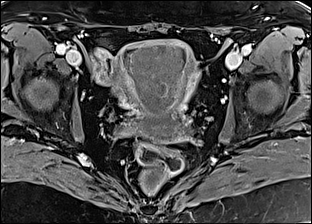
Picture 1: Post-contrast fat-suppressed T1-weighted MRI, axial slice. 251 mm wide.
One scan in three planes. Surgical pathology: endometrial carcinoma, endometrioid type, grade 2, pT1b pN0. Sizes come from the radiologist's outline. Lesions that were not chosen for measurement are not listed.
- Uterus (wall and tumor together): 80 × 61 mm
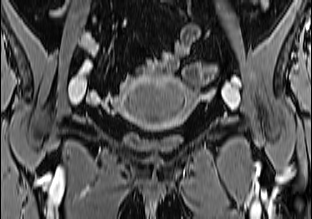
Picture 2: Post-contrast fat-suppressed T1-weighted MRI, coronal reformat. 251 mm wide.
- Uterus (wall and tumor together): 63 × 43 mm
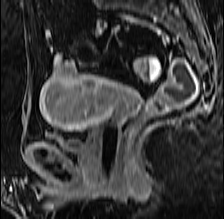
Picture 3: Sagittal reformat of a post-contrast fat-suppressed T1-weighted MRI. 180 mm wide.
- Uterus (wall and tumor together): 79 × 43 mm
Over the whole scan the uterus (wall and tumor together) measures 80 × 61 mm across and 44 mm from top to bottom, about 97 mL.